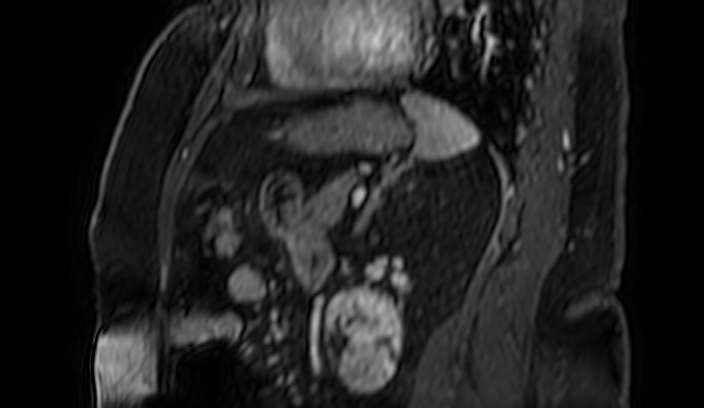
Sagittal reformat of a post-contrast fat-suppressed T1-weighted MRI.
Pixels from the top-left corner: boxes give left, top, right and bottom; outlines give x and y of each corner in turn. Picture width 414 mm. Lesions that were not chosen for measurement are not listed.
Measured lesions:
- Tumor in the left kidney: 68 mm in long axis; <outline>350 283 367 283 374 288 382 288 388 294 401 321 399 331 403 337 394 373 385 386 371 394 362 394 358 397 350 392 341 378 333 371 331 354 324 345 328 332 325 318 329 312 328 301 331 300 335 291</outline>
- Edge of the lesion in the left adrenal gland (part 1 of 2): 4 × 3 mm; <box>374 199 380 203</box>
- Edge of the lesion in the left adrenal gland (part 2 of 2): 12 × 6 mm; <outline>383 176 398 176 400 177 394 185 381 185 383 182 382 177</outline>
The tumor in the left kidney proved to be clear cell renal cell carcinoma.